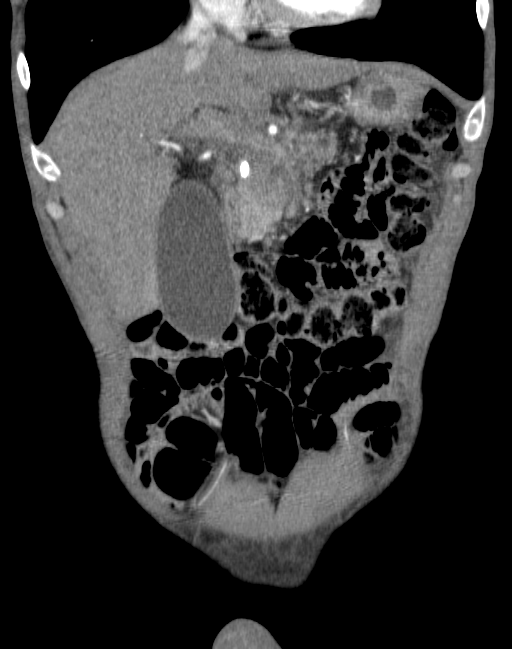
Arterial-phase CT, coronal reformat, soft-tissue window.
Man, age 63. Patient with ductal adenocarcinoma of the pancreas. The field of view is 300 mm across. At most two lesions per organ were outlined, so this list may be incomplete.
The picture shows a mass in the pancreas, 20 × 12 mm.